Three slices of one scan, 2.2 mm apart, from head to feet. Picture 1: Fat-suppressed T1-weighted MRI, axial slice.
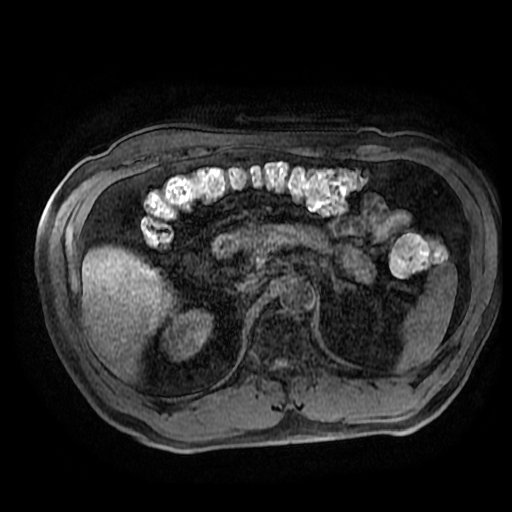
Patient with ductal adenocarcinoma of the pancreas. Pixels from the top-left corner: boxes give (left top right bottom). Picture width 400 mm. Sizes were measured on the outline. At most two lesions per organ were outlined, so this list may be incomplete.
FINDINGS: The picture shows the edge of the mass in the head of the pancreas, 20 × 12 mm; box (246 226 268 244).
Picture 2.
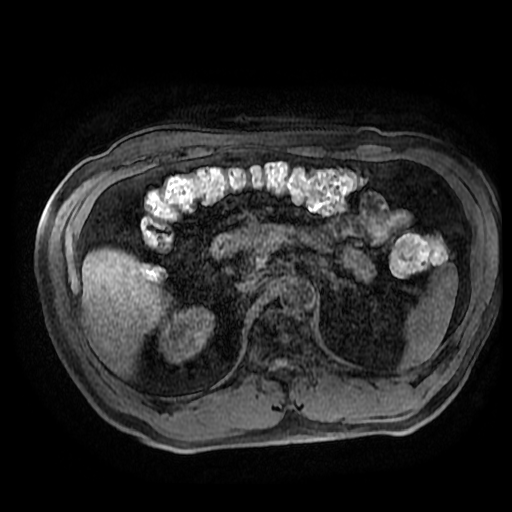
FINDINGS: The picture shows the outer part of the mass in the head of the pancreas, 25 × 14 mm; box (241 223 269 246).
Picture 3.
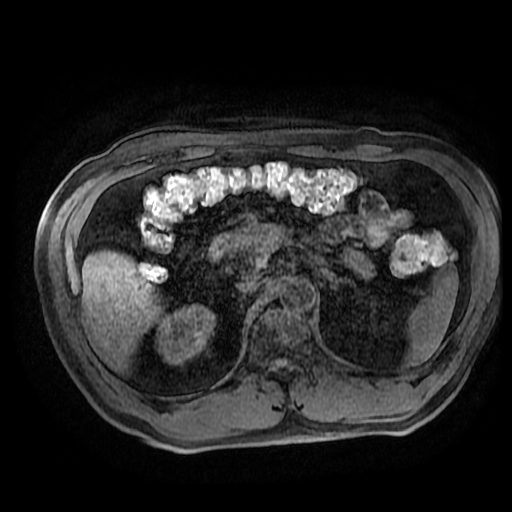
FINDINGS: The picture shows a mass in the head of the pancreas, 30 mm in long axis; box (234 225 269 251).